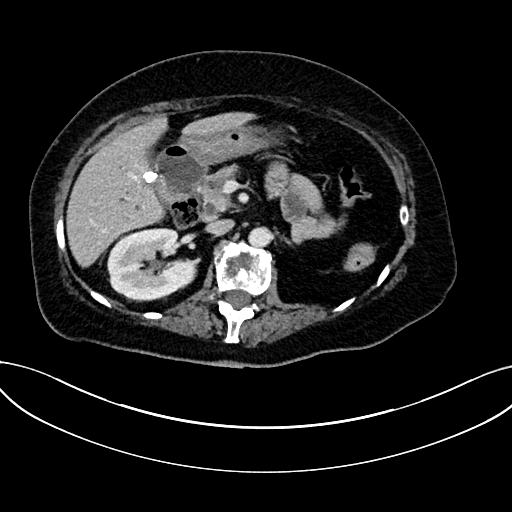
Picture 1: Axial slice of a contrast-enhanced CT, soft-tissue window (W 350, L 50).
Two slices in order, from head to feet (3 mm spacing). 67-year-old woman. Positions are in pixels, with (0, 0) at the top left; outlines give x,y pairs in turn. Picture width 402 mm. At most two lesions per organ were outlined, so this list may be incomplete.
Measured lesion: A tumor in the pancreas is seen (2.0 × 1.5 cm); outline (218,174,223,175,225,180,224,185,217,194,212,196,203,192,202,183,206,178).
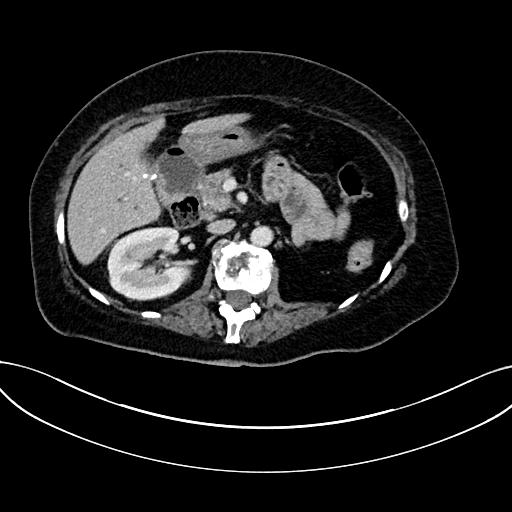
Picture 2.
Tumor in the pancreas: 2.5 × 1.7 cm; outline (205,175,214,175,220,179,226,193,226,197,221,202,213,202,203,194,201,180).